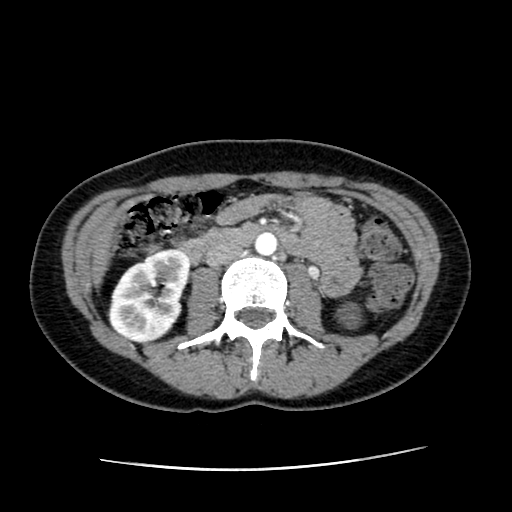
Contrast-enhanced CT, axial slice, soft-tissue window (W 350, L 50).
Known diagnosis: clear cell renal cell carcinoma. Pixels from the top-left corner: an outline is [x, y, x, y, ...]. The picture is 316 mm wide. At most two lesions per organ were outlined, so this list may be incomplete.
[{"finding": "edge of the mass in the left kidney", "details": "19 × 18 mm", "outline": "[341, 302, 353, 302, 361, 307, 363, 317, 359, 327, 349, 329, 338, 325, 335, 317, 335, 310]"}]